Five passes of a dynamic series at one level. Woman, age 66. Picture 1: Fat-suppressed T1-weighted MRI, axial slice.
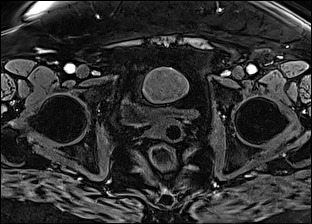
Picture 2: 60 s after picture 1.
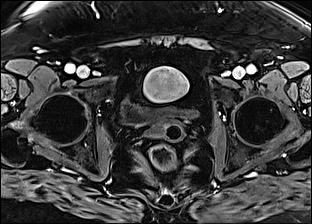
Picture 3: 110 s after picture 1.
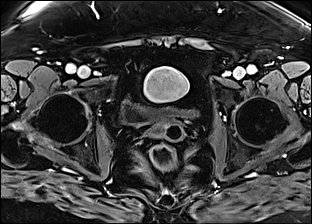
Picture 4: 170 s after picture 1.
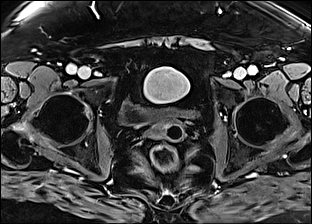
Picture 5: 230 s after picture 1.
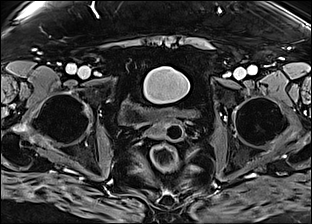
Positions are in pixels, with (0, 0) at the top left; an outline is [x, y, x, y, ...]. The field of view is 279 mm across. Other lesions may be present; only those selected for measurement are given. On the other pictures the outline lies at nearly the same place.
- Uterus: 43 mm in long axis; outline [158, 67, 171, 67, 187, 78, 189, 84, 188, 92, 174, 101, 155, 103, 147, 100, 143, 93, 146, 74]
Compared with picture 1, the uterus has a signal of 1.7× on picture 2, 1.8× on picture 3, 1.9× on picture 4 and 1.9× on picture 5.